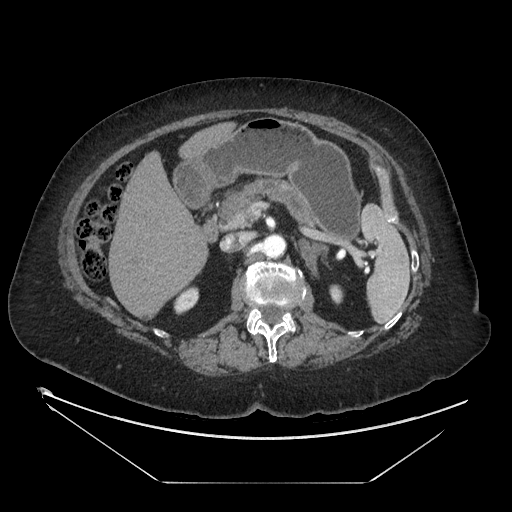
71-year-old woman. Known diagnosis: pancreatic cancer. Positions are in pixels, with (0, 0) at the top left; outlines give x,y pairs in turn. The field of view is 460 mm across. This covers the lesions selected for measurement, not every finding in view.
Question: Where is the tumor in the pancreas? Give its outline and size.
Answer: Outline (249,184,258,184,261,187,263,195,260,199,241,208,232,218,220,218,218,211,229,194), 47 × 18 mm.
Axial slice of a contrast-enhanced CT (arterial phase), soft-tissue window.